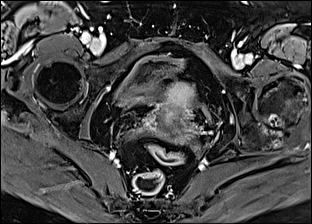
Post-contrast fat-suppressed T1-weighted MRI, oblique axial slice.
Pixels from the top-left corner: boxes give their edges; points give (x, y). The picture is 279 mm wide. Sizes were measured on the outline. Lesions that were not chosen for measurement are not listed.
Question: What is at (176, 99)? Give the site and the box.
Answer: Edge of the uterus; box (left=167, top=81, right=193, bottom=105).